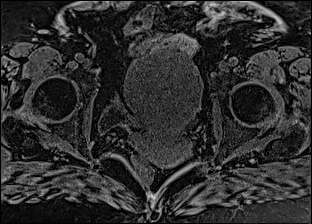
Picture 1: Axial slice of a post-contrast fat-suppressed T1-weighted MRI.
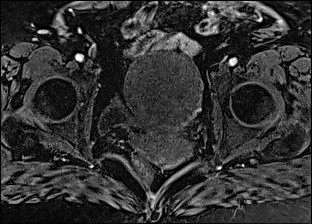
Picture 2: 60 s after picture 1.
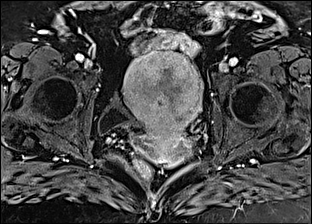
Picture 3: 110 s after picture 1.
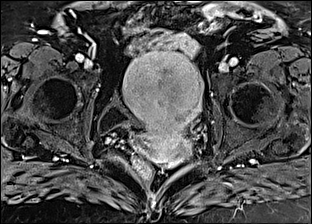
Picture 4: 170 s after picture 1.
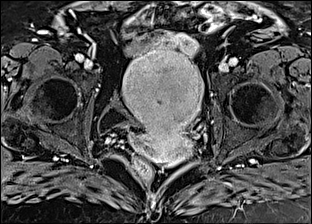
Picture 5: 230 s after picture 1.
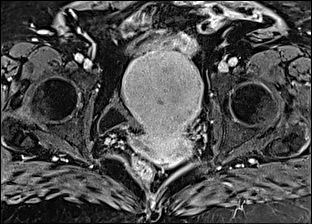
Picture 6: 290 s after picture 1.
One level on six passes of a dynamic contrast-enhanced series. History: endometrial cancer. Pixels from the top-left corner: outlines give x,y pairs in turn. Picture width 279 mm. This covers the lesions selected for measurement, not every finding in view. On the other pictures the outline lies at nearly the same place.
The picture shows the uterus with the tumor inside it, 10.5 cm in long axis; outline (156,51,177,52,189,58,203,84,199,112,184,131,185,137,193,142,194,150,188,160,171,167,151,161,129,144,130,137,143,134,145,130,124,100,123,77,134,59).